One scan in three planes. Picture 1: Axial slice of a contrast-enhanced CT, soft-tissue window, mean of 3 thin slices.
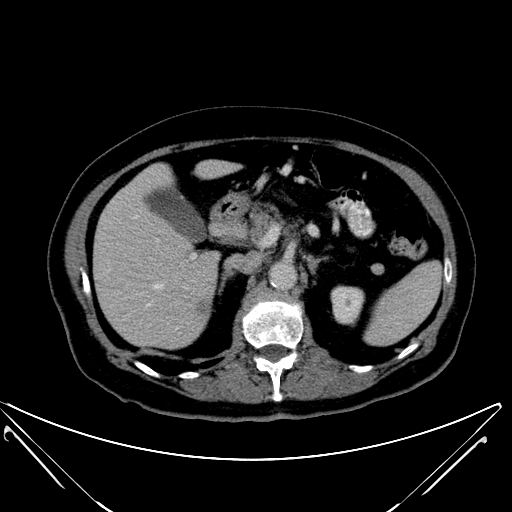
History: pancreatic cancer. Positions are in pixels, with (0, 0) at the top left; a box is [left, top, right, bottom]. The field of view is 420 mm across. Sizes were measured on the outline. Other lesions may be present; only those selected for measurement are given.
Measured lesion:
- Hepatic lesion: 18 × 16 mm; box [193, 296, 211, 316]
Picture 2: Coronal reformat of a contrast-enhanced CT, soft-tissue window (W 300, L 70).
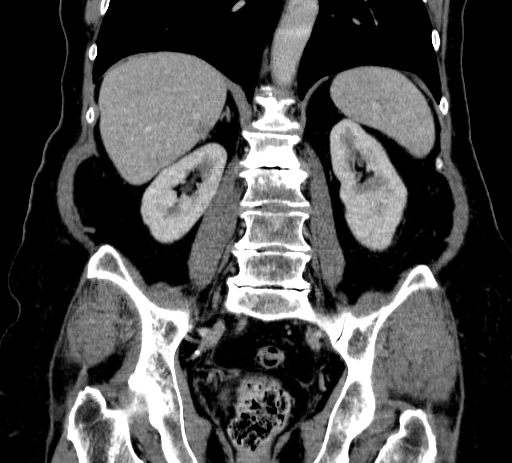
- Hepatic lesion: 16 × 13 mm; box [193, 122, 211, 138]
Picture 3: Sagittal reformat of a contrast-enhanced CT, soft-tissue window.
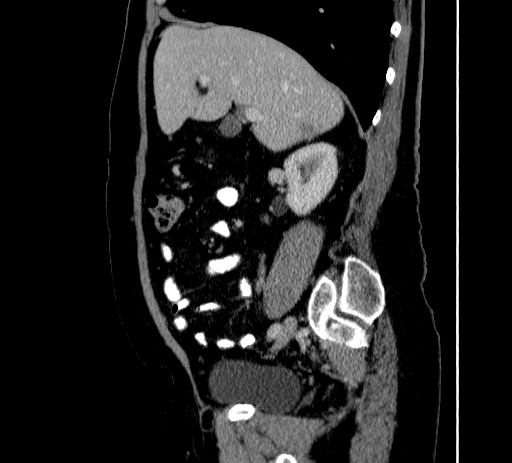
- Hepatic lesion: 19 × 15 mm; box [296, 122, 317, 138]
Over the whole scan the hepatic lesion measures 18 × 16 × 14 mm (long axis, short axis, height), about 1.8 mL.